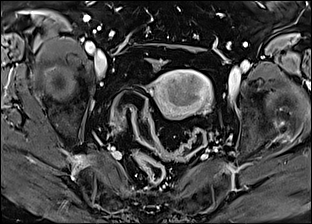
Picture 1: Post-contrast fat-suppressed T1-weighted MRI, oblique axial slice.
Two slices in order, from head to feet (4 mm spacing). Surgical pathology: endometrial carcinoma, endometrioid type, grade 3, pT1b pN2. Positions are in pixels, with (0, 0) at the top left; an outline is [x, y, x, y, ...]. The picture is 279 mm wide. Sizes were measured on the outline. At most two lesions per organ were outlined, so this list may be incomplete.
FINDINGS: The picture shows the uterus (wall and tumor together), outline [184, 69, 206, 77, 210, 87, 208, 97, 201, 109, 178, 119, 169, 119, 163, 116, 154, 97, 155, 82, 159, 76].
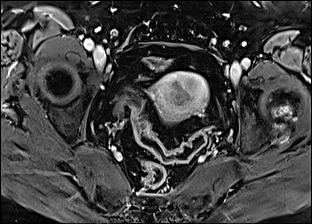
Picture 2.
FINDINGS: Uterus (wall and tumor together): outline [178, 71, 198, 75, 205, 81, 208, 93, 202, 106, 177, 117, 168, 116, 159, 110, 153, 91, 158, 79].